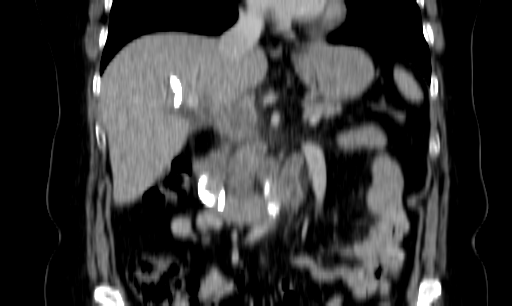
Coronal reformat of a contrast-enhanced CT, soft-tissue window (W 300, L 70).
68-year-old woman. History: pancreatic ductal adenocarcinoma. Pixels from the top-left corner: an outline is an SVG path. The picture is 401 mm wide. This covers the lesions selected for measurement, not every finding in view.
- Para-aortic lymph node: 38 × 22 mm, mean 70 HU; outline M249 138H260L264 146L262 159L254 173L253 181L243 183L237 179L232 167V158L240 146Z